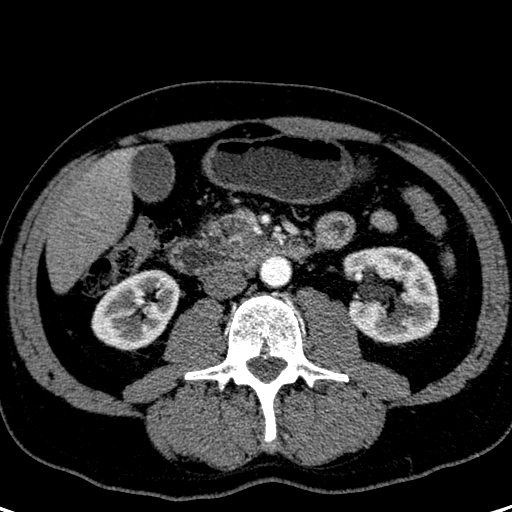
Picture 1: Axial slice of a contrast-enhanced CT (arterial phase), soft-tissue window, mean of 5 thin slices.
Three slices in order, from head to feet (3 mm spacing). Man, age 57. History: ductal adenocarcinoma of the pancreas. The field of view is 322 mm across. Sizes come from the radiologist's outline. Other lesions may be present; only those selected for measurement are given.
FINDINGS: Pancreatic head mass: 4.1 × 1.8 cm.
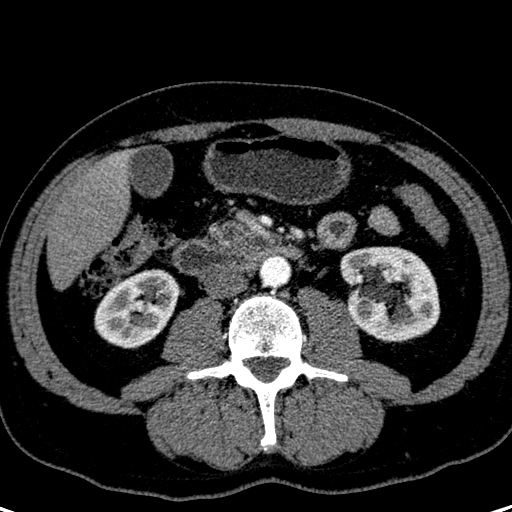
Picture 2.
FINDINGS: Outer part of the pancreatic head mass: 2.9 × 1.4 cm.
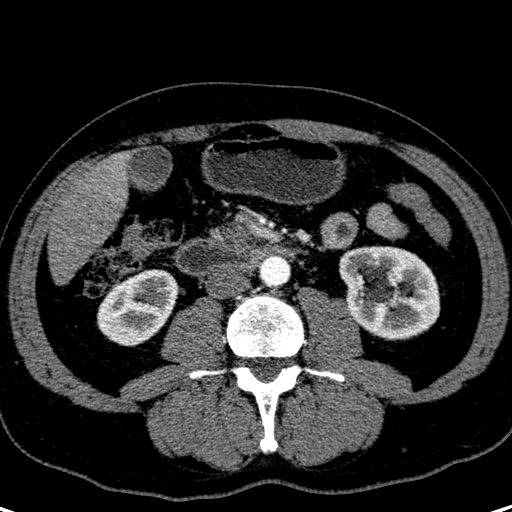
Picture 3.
FINDINGS: The edge of the pancreatic head mass is seen (2.2 × 1.2 cm).